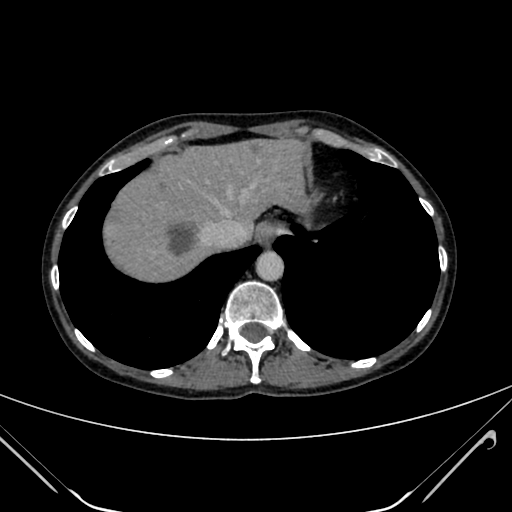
Picture 1: Contrast-enhanced CT, axial slice, soft-tissue window (W 400, L 90).
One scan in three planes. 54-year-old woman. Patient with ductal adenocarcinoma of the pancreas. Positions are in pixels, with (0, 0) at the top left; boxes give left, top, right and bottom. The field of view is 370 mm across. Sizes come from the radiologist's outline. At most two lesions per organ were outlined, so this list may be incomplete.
The picture shows a hepatic mass, 32 × 30 mm; <box>164 217 200 257</box>.
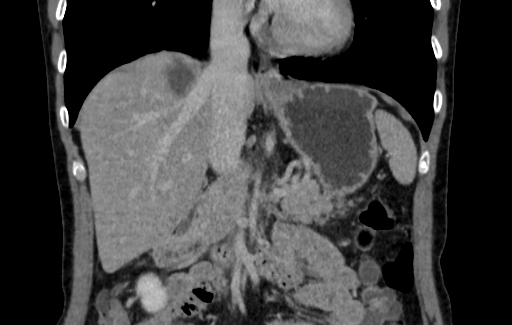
Picture 2: Contrast-enhanced CT, coronal reformat, soft-tissue window.
The picture shows a hepatic mass, 35 × 28 mm; <box>162 54 200 99</box>.
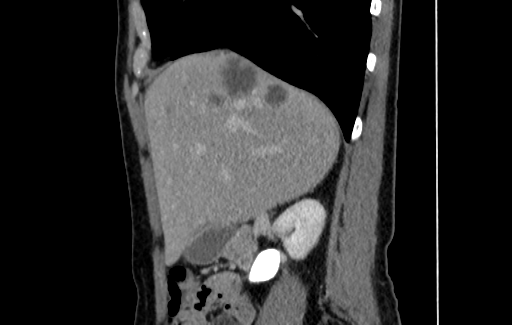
Picture 3: Sagittal reformat of a contrast-enhanced CT, soft-tissue window.
Hepatic mass: 34 mm in long axis; <box>216 54 258 99</box>. A hepatic lesion is seen (24 mm in long axis); <box>260 83 287 110</box>.
In three dimensions the hepatic mass is 32 × 30 × 33 mm (long axis, short axis, height), with a volume near 14 mL.